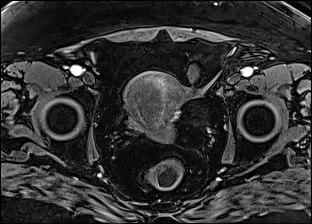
Picture 1: Fat-suppressed T1-weighted MRI, axial slice.
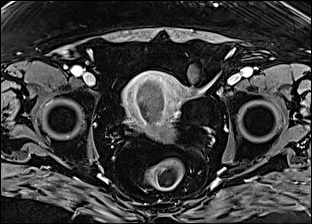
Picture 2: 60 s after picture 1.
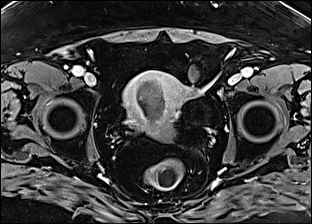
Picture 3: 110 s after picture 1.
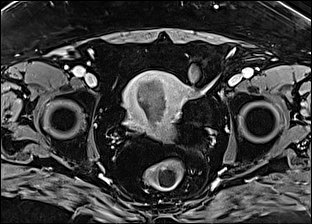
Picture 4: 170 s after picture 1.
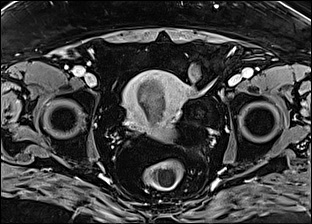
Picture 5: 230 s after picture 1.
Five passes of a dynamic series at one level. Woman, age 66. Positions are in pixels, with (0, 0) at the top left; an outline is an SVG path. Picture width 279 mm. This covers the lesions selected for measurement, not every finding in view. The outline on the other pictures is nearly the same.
FINDINGS: The uterus with the tumor inside it is seen (65 × 58 mm); outline M145 71L171 73L185 85V96L172 118L170 132L165 140L145 133L132 120L123 104V93L127 83Z.
Signal of the uterus with the tumor inside it, relative to picture 1: 1.5× on picture 2, 1.6× on picture 3, 1.6× on picture 4 and 1.6× on picture 5.
IMPRESSION: Tissue diagnosis of the tumor in the uterus: endometrial carcinoma, endometrioid type.